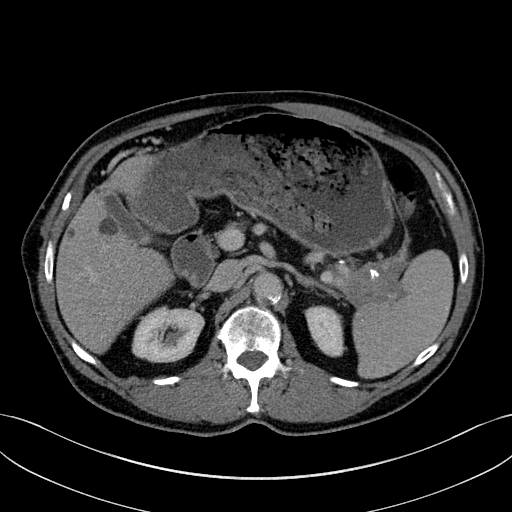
Axial slice of a contrast-enhanced CT (venous phase), soft-tissue window.
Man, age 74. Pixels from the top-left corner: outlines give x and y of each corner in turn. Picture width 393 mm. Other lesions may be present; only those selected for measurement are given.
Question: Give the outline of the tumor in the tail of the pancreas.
Answer: <outline>400 249 407 249 408 259 397 279 402 296 391 303 353 305 348 301 344 290 349 272 391 257</outline>, 6.0 × 3.7 cm.
Tissue diagnosis of the tumor in the tail of the pancreas: pancreatic ductal adenocarcinoma.